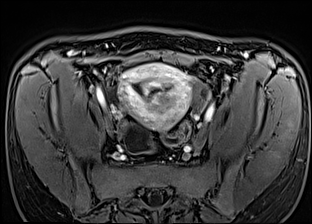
Picture 1: Post-contrast fat-suppressed T1-weighted MRI, oblique axial slice.
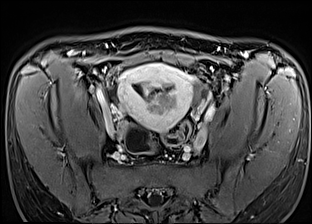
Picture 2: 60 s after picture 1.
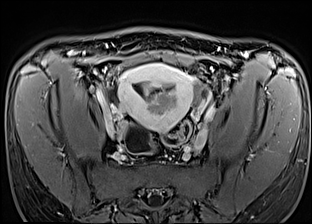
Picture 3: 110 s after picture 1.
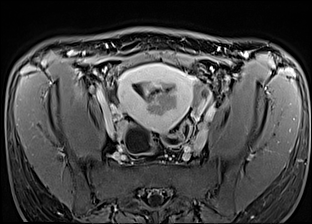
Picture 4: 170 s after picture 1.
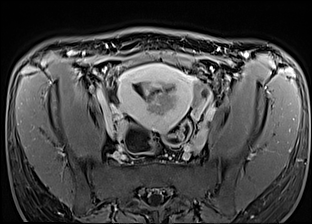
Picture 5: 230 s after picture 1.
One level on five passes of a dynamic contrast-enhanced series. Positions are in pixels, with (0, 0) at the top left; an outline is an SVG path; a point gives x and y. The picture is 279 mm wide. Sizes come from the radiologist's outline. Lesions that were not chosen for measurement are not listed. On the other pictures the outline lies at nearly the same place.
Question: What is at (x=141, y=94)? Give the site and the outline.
Answer: Uterus (wall and tumor together), 7.0 × 6.3 cm; outline M151 63H162L182 71L191 79L193 85V97L186 112L171 129L162 133L120 111L117 93L119 77L123 72Z.
Tissue diagnosis of the tumor in the uterus: endometrial carcinoma, endometrioid type.